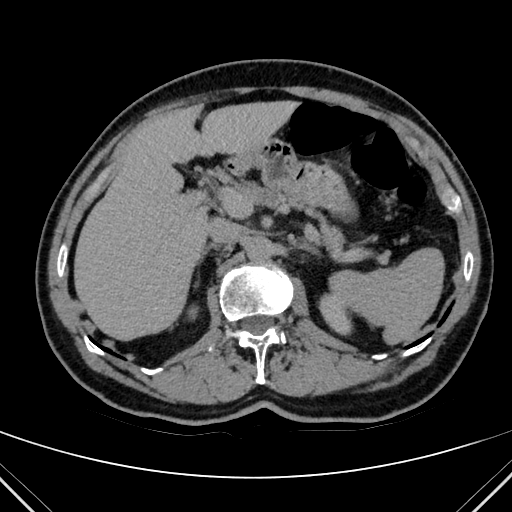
Picture 1: Axial slice of a contrast-enhanced CT (delayed phase), soft-tissue window (W 350, L 50).
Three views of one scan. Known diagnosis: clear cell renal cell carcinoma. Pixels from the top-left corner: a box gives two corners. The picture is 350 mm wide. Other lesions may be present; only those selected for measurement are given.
FINDINGS: The picture shows a lesion in the left adrenal gland, 10 × 8 mm, mean 5 HU; box x1=294 y1=236 x2=306 y2=248.
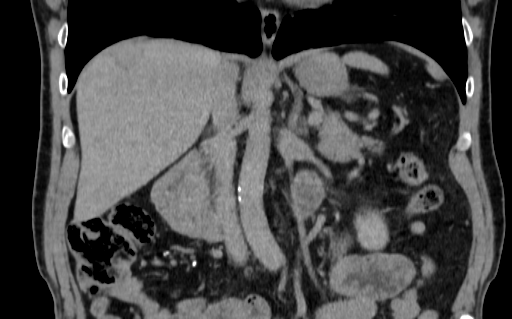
Picture 2: Contrast-enhanced CT (delayed phase), coronal reformat, soft-tissue window (W 350, L 50).
FINDINGS: A lesion in the left adrenal gland is seen (10 mm in long axis, averaging −5 HU); box x1=295 y1=117 x2=306 y2=129.
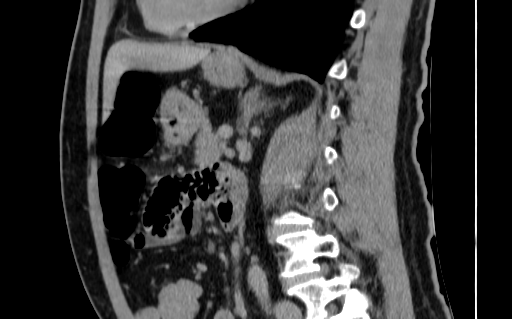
Picture 3: Delayed-phase CT, sagittal reformat, soft-tissue window (W 350, L 50).
FINDINGS: The picture shows a lesion in the left adrenal gland, 10 × 8 mm, about 0 HU; box x1=236 y1=117 x2=247 y2=129.
Over the whole scan the lesion in the left adrenal gland measures 10 × 8 mm across and 9 mm from top to bottom, about 0.4 mL.